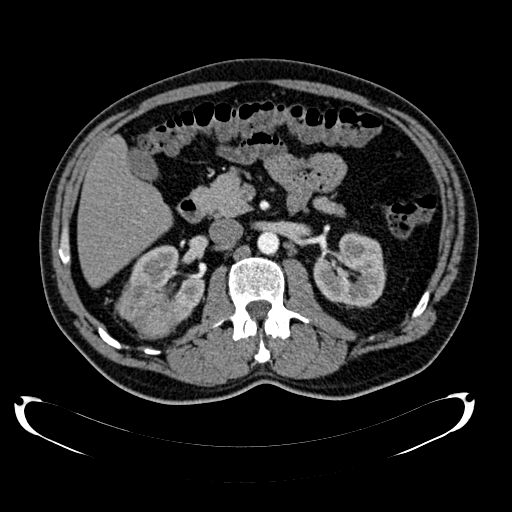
Picture 1: Arterial-phase CT, axial slice, soft-tissue window (W 350, L 50), mean of 3 thin slices. 443 mm wide.
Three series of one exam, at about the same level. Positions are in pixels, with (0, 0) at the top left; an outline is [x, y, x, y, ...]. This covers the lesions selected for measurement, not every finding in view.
Selected for measurement: A right renal mass is seen (5.4 × 4.0 cm, mean 65 HU); outline [135, 284, 143, 284, 163, 293, 175, 309, 172, 329, 156, 337, 145, 336, 136, 331, 118, 311, 118, 299, 122, 290].
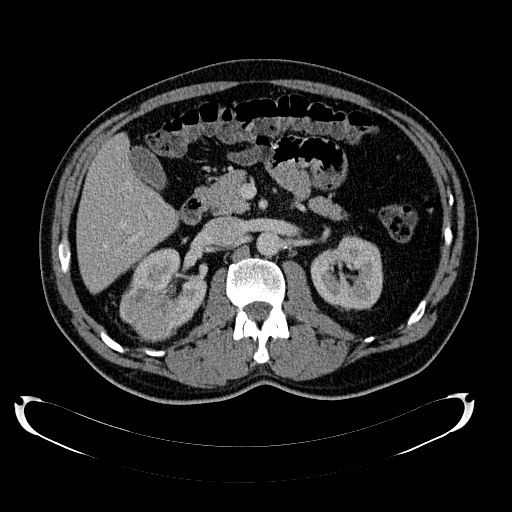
Picture 2: Venous-phase CT, axial slice, soft-tissue window (W 360, L 60), mean of 3 thin slices. 443 mm wide.
Right renal mass: 5.4 × 4.3 cm, about 75 HU; outline [134, 289, 164, 295, 172, 299, 175, 313, 168, 336, 162, 339, 144, 339, 122, 319, 119, 308, 125, 291].
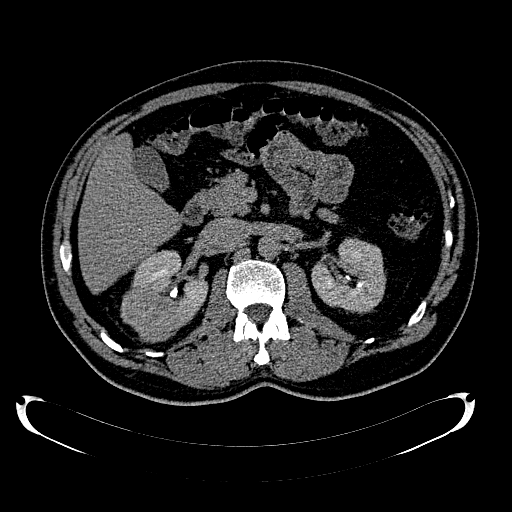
Picture 3: Axial slice of a contrast-enhanced CT (delayed phase), soft-tissue window (W 300, L 70). 444 mm wide.
The picture shows a right renal mass, 5.6 cm in long axis, about 65 HU; outline [147, 286, 163, 293, 179, 311, 180, 324, 176, 333, 159, 341, 141, 339, 121, 316, 124, 293, 133, 287].
Mean attenuation of the right renal mass: 65 HU on picture 1 (arterial phase), 75 HU on picture 2 (venous phase) and 65 HU on picture 3 (delayed phase).
Pathology of the right renal mass: renal cell carcinoma of the clear cell type.